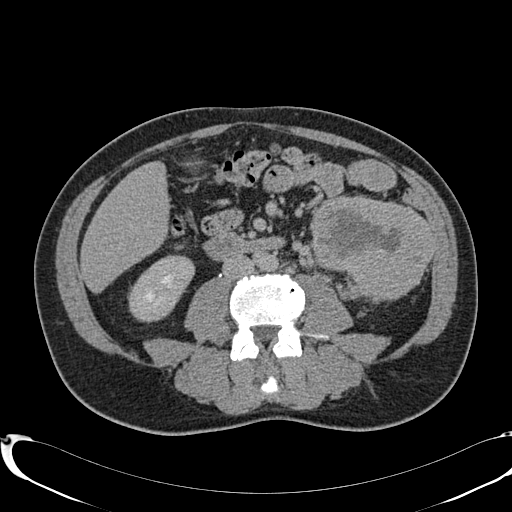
TECHNIQUE: Contrast-enhanced CT (delayed phase), axial slice, soft-tissue window (W 400, L 40), mean of 3 thin slices.
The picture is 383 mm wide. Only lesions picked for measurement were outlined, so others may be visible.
FINDINGS: Outlined region in the left kidney: 9.4 cm in long axis, mean 60 HU.
IMPRESSION: Tissue diagnosis of the tumor in the left kidney: renal cell carcinoma of the clear cell type.